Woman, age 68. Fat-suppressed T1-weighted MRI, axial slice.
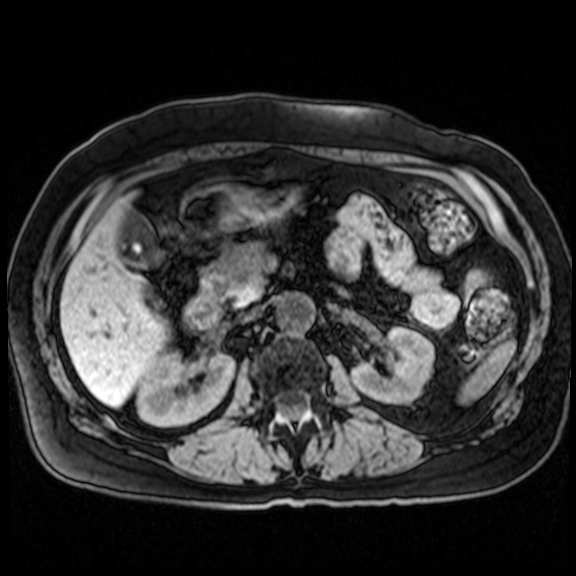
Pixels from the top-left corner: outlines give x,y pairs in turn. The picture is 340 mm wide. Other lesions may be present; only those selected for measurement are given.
[{"finding": "tumor in the pancreas", "details": "4.0 × 2.3 cm", "outline": "(246,242,261,246,265,255,258,275,249,282,219,292,206,287,202,278,203,269,227,249)"}]